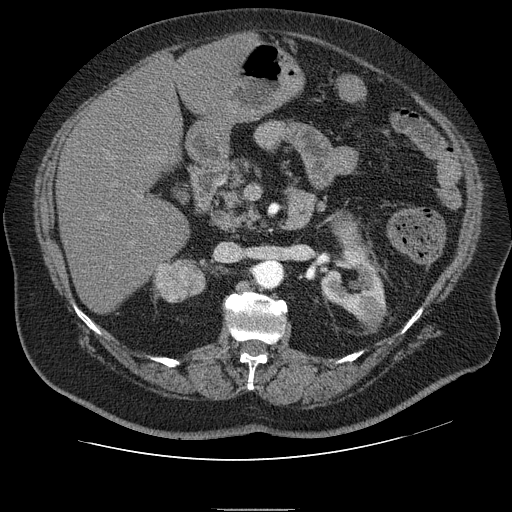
Contrast-enhanced CT, axial slice, soft-tissue window (W 400, L 40).
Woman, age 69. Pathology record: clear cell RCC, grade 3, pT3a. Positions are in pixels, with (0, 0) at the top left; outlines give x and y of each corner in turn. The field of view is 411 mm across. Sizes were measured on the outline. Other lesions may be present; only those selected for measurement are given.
- Mass in the right kidney: 43 mm in long axis, averaging 80 HU; <outline>173 262 188 263 200 269 205 277 205 287 198 295 176 303 169 303 162 300 156 292 153 276 155 269 162 264</outline>
- Mass in the left kidney: 50 × 24 mm, about 60 HU; <outline>363 268 369 268 378 273 379 291 385 302 383 318 374 329 365 329 358 318 357 300 362 289 358 282 358 273</outline>